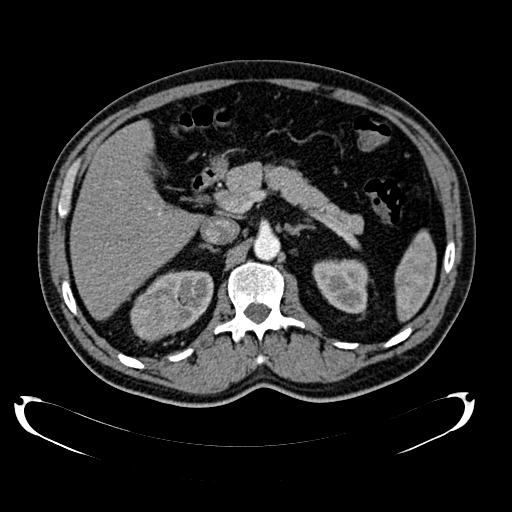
Picture 1: Axial slice of a contrast-enhanced CT (arterial phase), soft-tissue window (W 350, L 50), mean of 3 thin slices. 443 mm wide.
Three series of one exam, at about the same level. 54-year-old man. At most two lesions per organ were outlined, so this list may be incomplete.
FINDINGS: A mass in the right kidney is seen (49 × 43 mm, averaging 70 HU).
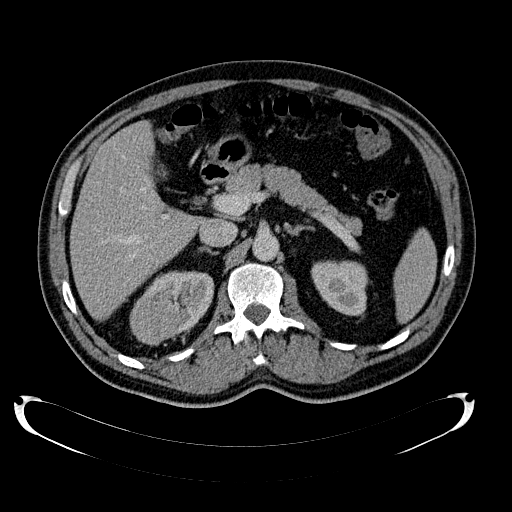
Picture 2: Axial slice of a contrast-enhanced CT (venous phase), soft-tissue window (W 360, L 60), mean of 3 thin slices. 443 mm wide.
FINDINGS: Mass in the right kidney: 44 × 42 mm, averaging 75 HU.
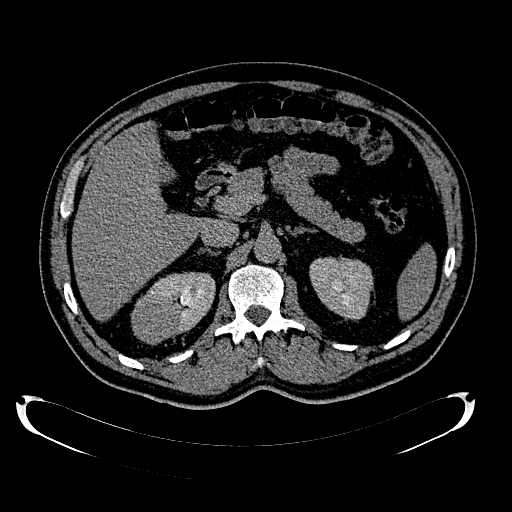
Picture 3: Axial slice of a contrast-enhanced CT (delayed phase), soft-tissue window (W 300, L 70). 444 mm wide.
FINDINGS: Mass in the right kidney: 46 × 43 mm, mean 60 HU.
The mass in the right kidney measures 70 HU on picture 1 (arterial phase), 75 HU on picture 2 (venous phase) and 60 HU on picture 3 (delayed phase).
IMPRESSION: Pathology of the mass in the right kidney: renal cell carcinoma of the clear cell type.